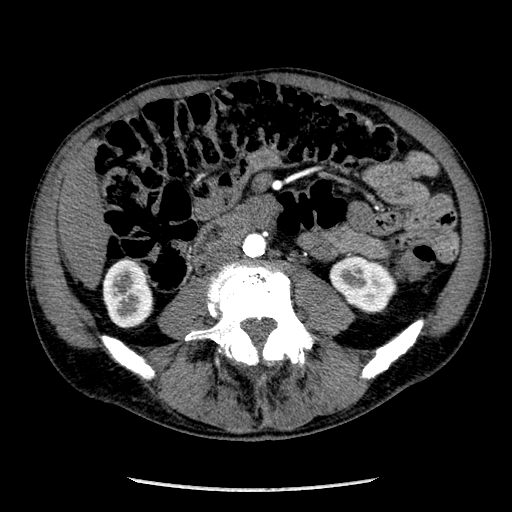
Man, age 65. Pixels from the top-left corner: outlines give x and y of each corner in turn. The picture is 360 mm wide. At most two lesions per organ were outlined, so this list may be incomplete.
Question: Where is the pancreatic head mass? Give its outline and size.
Answer: <outline>231 211 238 212 247 217 249 223 249 228 244 233 241 241 238 242 233 242 228 240 226 237 223 231 219 228 218 224 219 220 227 213</outline>, 2.3 cm in long axis.
Tissue diagnosis of the pancreatic head mass: pancreatic ductal adenocarcinoma.
Axial slice of a contrast-enhanced CT (arterial phase), soft-tissue window.